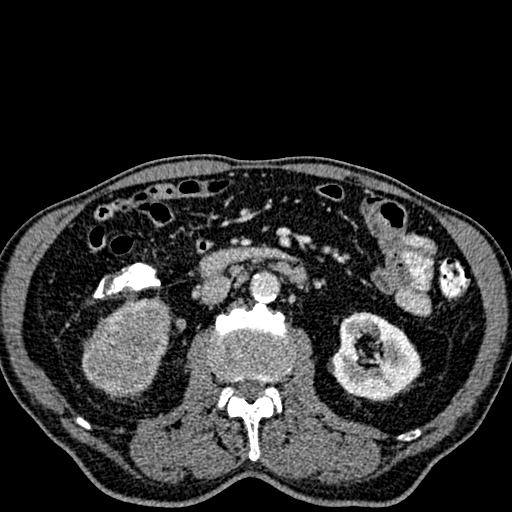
Picture 1: Axial slice of a venous-phase CT, soft-tissue window (W 360, L 60).
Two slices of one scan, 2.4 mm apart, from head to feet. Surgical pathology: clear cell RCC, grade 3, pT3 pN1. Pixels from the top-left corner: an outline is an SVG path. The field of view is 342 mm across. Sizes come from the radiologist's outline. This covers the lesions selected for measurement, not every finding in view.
The picture shows the region outlined for the tumor in the right kidney, 72 × 51 mm, about 90 HU; outline M146 298L159 300L168 309L169 331L165 350L151 380L139 392L127 395L109 393L92 385L82 370L83 347L96 326L109 313L132 301Z.
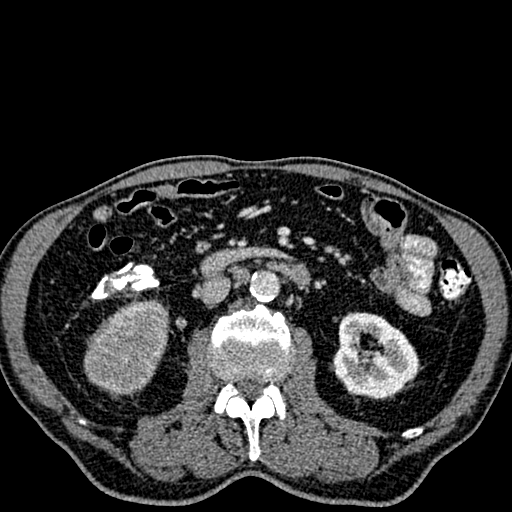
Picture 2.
Region outlined for the tumor in the right kidney: 70 × 48 mm, averaging 90 HU; outline M149 300L162 305L167 315V338L152 374L145 384L128 392H114L93 384L84 369V354L98 327L112 314L130 304Z.